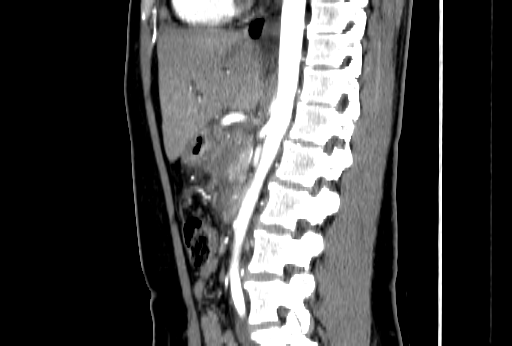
Contrast-enhanced CT (arterial phase), sagittal reformat, soft-tissue window (W 300, L 70).
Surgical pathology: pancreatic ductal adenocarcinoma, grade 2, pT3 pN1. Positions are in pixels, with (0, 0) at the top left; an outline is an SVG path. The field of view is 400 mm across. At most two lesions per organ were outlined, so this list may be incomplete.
- Tumor in the head of the pancreas: 28 mm in long axis; outline M216 141H232L234 142L232 149L238 156L237 159L234 161L232 166L227 169H213L210 168L209 166L211 155L207 151L211 144Z